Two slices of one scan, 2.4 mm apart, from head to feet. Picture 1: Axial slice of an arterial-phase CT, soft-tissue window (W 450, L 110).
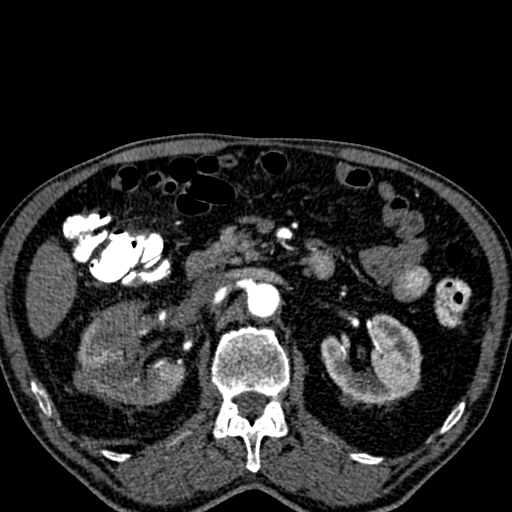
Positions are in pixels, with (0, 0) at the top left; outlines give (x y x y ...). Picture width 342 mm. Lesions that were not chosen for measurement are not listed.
Region outlined for the tumor in the right kidney: 9.9 × 6.6 cm, about 60 HU; outline (139 301 145 305 146 315 163 320 168 318 173 309 187 301 197 302 199 305 199 313 191 323 180 328 152 330 137 340 138 345 146 352 144 369 160 371 164 383 164 390 152 401 146 404 132 403 99 392 85 391 77 386 76 380 79 371 86 367 91 361 88 346 98 319 108 309 120 303).
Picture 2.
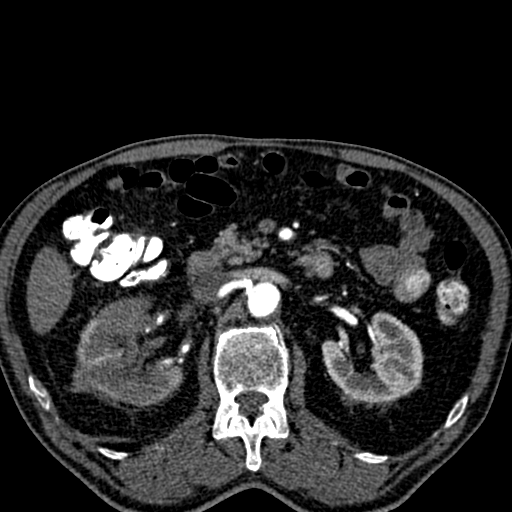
The region outlined for the tumor in the right kidney (part 1 of 2) is seen (7.4 × 7.0 cm, mean 55 HU); outline (132 296 147 300 149 305 146 326 135 342 142 363 147 367 174 368 178 373 178 384 164 400 149 405 108 399 80 388 76 383 76 368 93 324 113 302). The region outlined for the tumor in the right kidney (part 2 of 2) is seen (1.4 cm in long axis); outline (189 305 193 306 194 313 191 317 182 321 178 321 178 314 182 306).
Pathology of the tumor in the right kidney: renal cell carcinoma of the clear cell type.